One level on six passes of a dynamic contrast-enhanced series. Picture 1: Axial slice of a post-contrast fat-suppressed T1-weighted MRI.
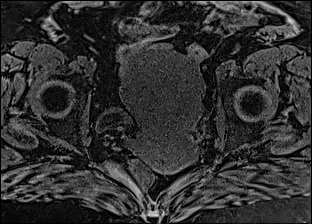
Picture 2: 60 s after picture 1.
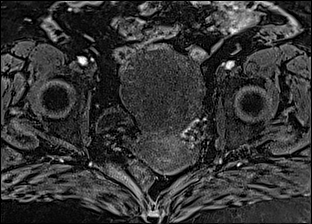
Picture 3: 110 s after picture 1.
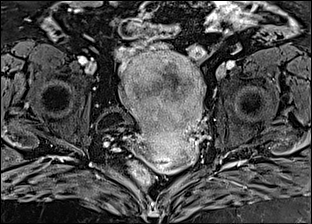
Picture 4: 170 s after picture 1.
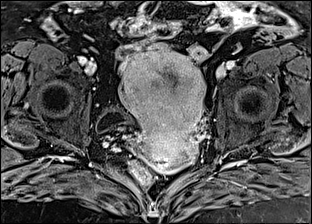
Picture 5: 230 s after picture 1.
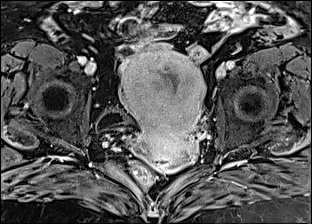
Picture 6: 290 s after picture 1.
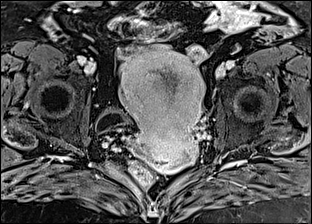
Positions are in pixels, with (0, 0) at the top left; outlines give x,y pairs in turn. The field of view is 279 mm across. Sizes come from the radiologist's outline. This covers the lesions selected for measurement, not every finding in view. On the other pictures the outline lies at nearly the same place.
The picture shows the tumor-bearing uterus, 112 × 76 mm; outline (169,50,186,56,196,65,204,83,205,94,201,102,200,116,192,131,197,147,197,157,194,163,175,173,160,172,133,155,127,145,128,138,137,133,139,125,118,96,121,70,126,60,146,51).